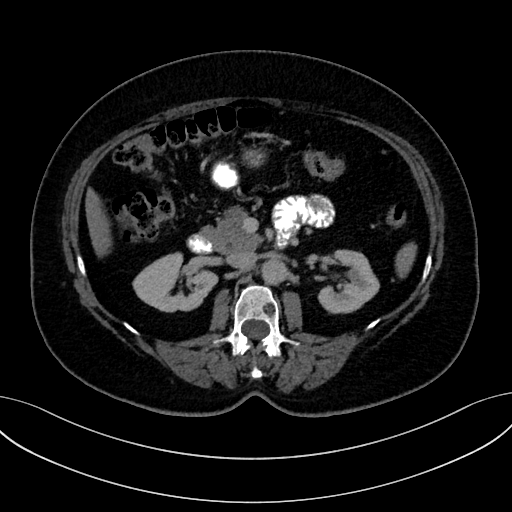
Axial slice of a contrast-enhanced CT (venous phase), soft-tissue window (W 450, L 110), mean of 3 thin slices.
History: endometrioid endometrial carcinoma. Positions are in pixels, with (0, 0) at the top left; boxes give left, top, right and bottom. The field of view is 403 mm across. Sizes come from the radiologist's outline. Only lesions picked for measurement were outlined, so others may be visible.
- Lesion in the spine: 14 × 11 mm; <box>262 301 275 317</box>